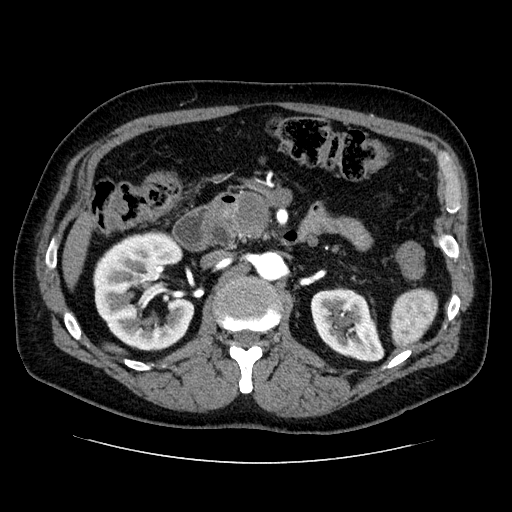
Picture 1: Axial slice of a contrast-enhanced CT (arterial phase), soft-tissue window (W 350, L 50).
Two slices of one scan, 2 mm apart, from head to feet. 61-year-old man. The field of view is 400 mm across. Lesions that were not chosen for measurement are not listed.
FINDINGS: A tumor in the head of the pancreas is seen (29 × 26 mm, averaging 45 HU).
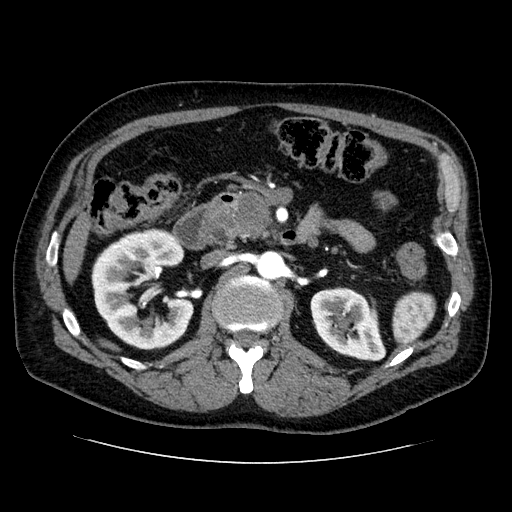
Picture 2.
FINDINGS: The picture shows a tumor in the head of the pancreas, 44 mm in long axis, mean 45 HU.
IMPRESSION: Tissue diagnosis of the tumor in the head of the pancreas: pancreatic ductal adenocarcinoma.